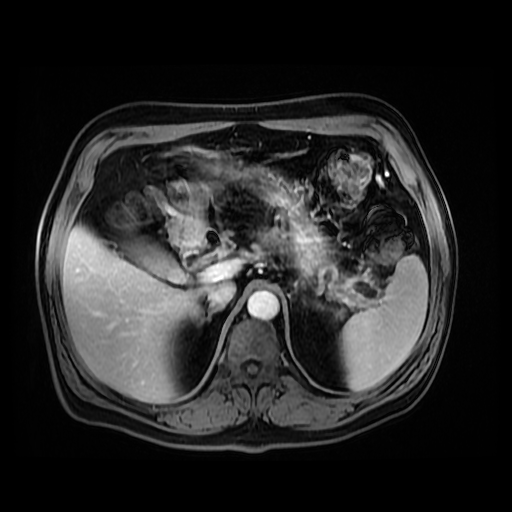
Picture 1: Axial slice of a post-contrast T1-weighted MRI.
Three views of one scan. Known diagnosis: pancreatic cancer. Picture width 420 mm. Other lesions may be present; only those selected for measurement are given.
FINDINGS: The picture shows a mass in the pancreas, 24 mm in long axis.
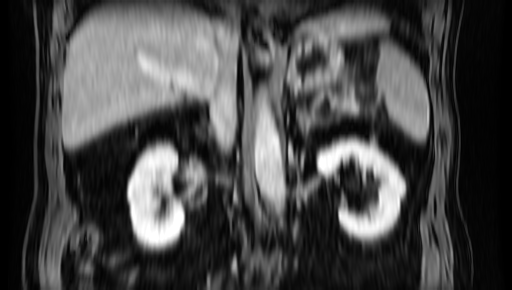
Picture 2: Post-contrast T1-weighted MRI, coronal reformat.
FINDINGS: Mass in the pancreas: 22 × 15 mm.
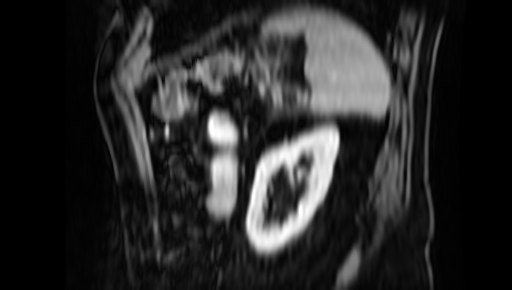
Picture 3: Post-contrast T1-weighted MRI, sagittal reformat.
FINDINGS: Mass in the pancreas: 18 × 14 mm.
In three dimensions the mass in the pancreas is 24 × 12 × 16 mm (long axis, short axis, height), with a volume near 2.8 mL.